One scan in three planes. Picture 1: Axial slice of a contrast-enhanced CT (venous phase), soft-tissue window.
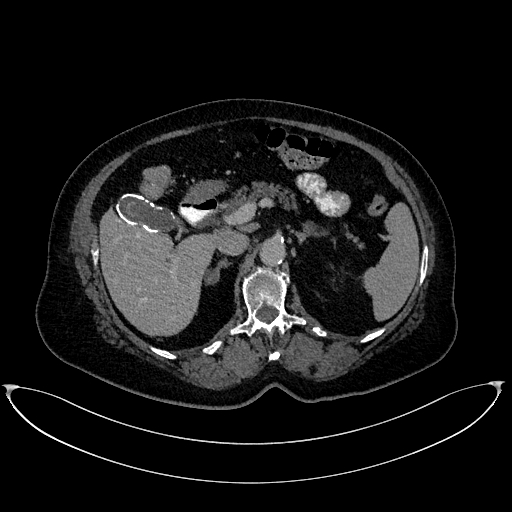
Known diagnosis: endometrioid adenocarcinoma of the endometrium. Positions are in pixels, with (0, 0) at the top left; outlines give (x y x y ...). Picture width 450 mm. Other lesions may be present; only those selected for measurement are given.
FINDINGS:
1. The picture shows a right adrenal lesion, 1.8 cm in long axis; outline (218 267 219 280 211 284 204 283 204 271 207 269).
2. Left adrenal lesion: 1.4 cm in long axis; outline (306 220 312 220 315 223 314 230 309 234 305 234 303 230 303 224).
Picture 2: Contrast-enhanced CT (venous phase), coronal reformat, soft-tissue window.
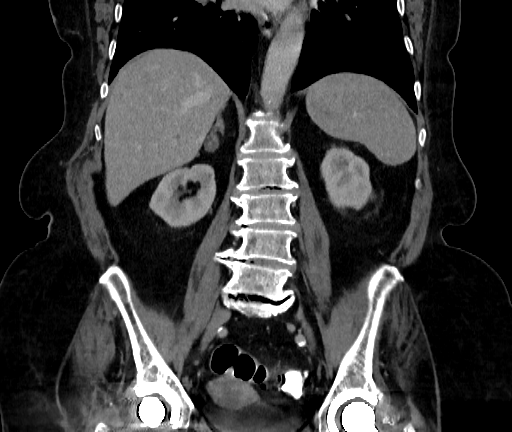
FINDINGS:
1. The picture shows a right adrenal lesion, 1.7 × 1.3 cm; outline (209 135 215 135 214 137 218 140 219 143 214 151 206 151 204 145 206 138).
2. The uterus is seen (4.7 × 2.9 cm); outline (219 377 237 377 254 388 258 399 254 404 248 405 243 409 229 409 214 403 208 393 207 384 208 381).
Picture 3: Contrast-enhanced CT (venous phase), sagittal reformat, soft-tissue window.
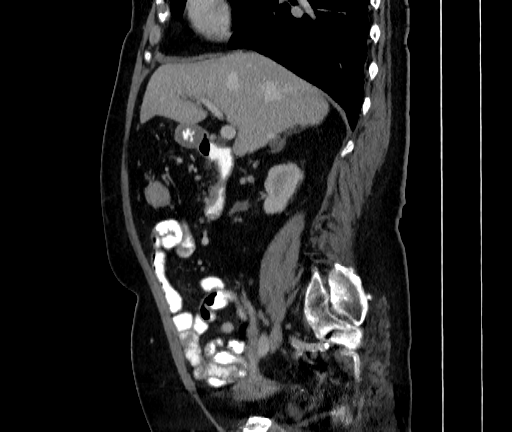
FINDINGS:
1. The edge of the uterus is seen (4.2 × 2.3 cm); outline (250 374 261 374 264 378 276 381 279 385 277 393 265 396 262 399 234 397 232 388 237 383 237 379).
2. The picture shows a right adrenal lesion, 1.5 cm in long axis; outline (277 137 282 138 284 140 284 143 282 149 278 151 272 151 269 145 271 140 274 139).
In three dimensions the right adrenal lesion is 2.0 × 1.4 × 1.8 cm (long axis, short axis, height), with a volume near 2.2 mL.